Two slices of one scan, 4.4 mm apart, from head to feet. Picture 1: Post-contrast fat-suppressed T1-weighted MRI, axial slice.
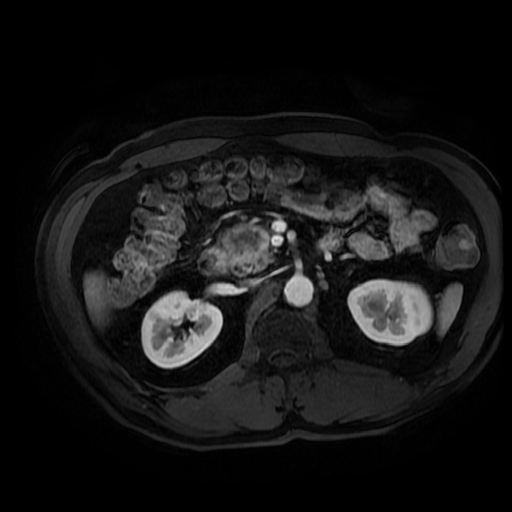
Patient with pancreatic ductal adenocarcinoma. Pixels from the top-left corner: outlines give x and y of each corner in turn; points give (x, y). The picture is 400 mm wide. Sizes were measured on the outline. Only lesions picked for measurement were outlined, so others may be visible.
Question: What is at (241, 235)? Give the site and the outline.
Answer: Tumor in the head of the pancreas, 28 × 26 mm; <outline>238 224 248 224 258 228 261 235 261 243 258 251 252 254 240 255 228 249 227 235 234 226</outline>.
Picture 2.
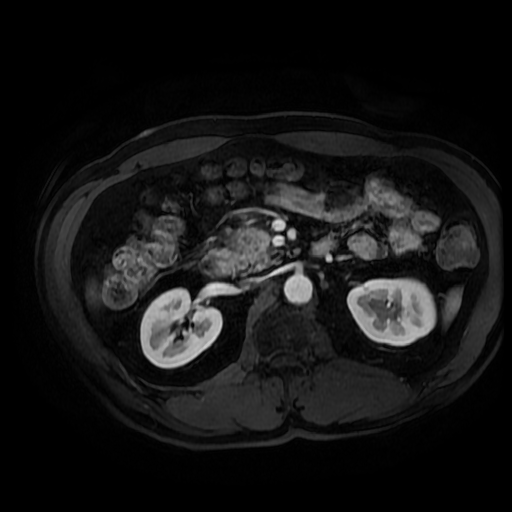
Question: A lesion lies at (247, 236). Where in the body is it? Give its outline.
Answer: Outer part of the tumor in the head of the pancreas, 19 × 17 mm; <outline>243 229 252 230 256 236 255 245 248 250 237 249 234 245 233 240 235 233</outline>.